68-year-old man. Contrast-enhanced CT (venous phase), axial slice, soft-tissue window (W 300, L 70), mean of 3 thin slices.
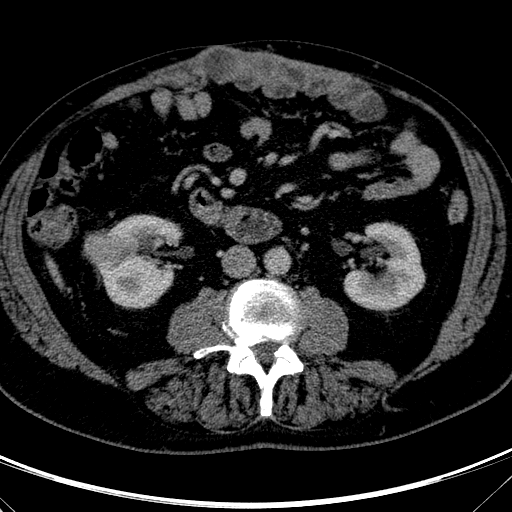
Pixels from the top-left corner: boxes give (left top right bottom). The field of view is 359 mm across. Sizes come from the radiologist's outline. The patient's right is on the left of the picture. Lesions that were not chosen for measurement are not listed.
Selected for measurement: A mass in the right kidney is seen (2.9 × 2.4 cm); box (82 232 121 267).
The mass in the right kidney proved to be clear cell renal cell carcinoma.